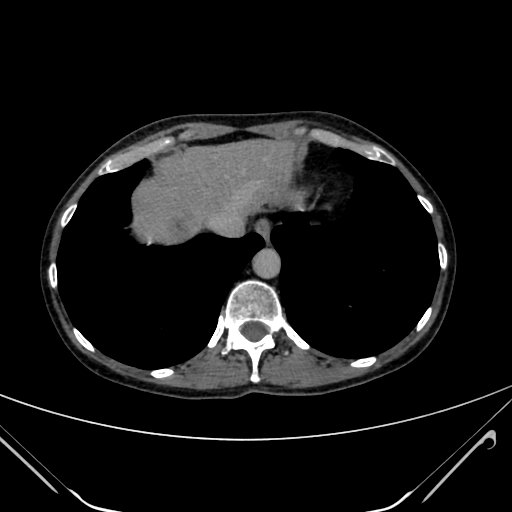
Picture 1: Contrast-enhanced CT, axial slice, soft-tissue window.
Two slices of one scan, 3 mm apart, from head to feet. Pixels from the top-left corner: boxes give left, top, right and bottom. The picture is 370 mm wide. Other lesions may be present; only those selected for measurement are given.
- Edge of the hepatic mass: 1.4 × 1.4 cm; <box>174 218 191 236</box>
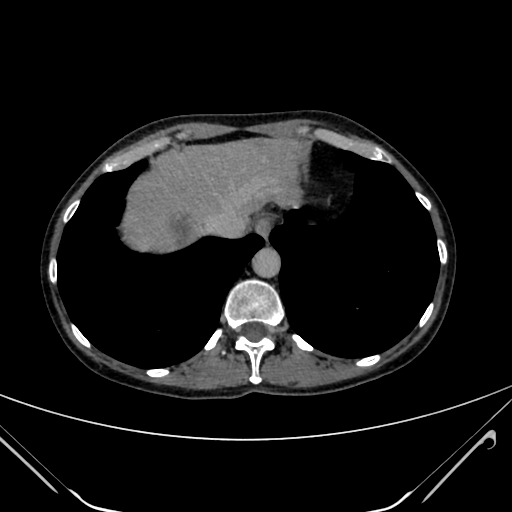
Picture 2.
- Hepatic mass: 2.3 × 1.9 cm; <box>172 214 196 244</box>